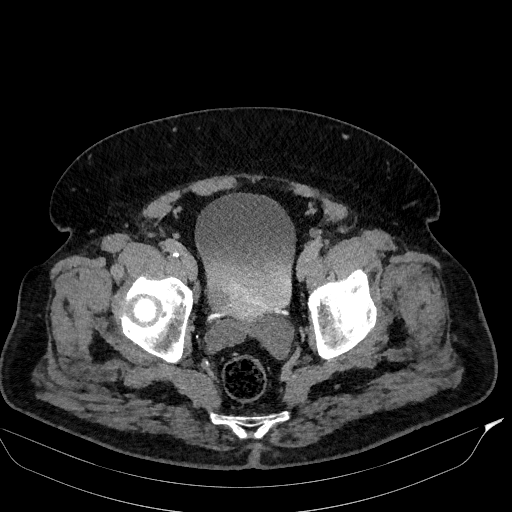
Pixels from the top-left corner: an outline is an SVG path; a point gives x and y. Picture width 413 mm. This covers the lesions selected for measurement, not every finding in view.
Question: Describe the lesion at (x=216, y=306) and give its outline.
Answer: Lesion in the urinary bladder, 2.2 × 1.8 cm, averaging 55 HU; outline M215 287L226 291L230 298L229 307L221 310L212 309L208 299L209 289Z.
Axial slice of a delayed-phase CT, soft-tissue window (W 350, L 50).